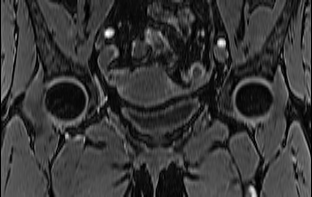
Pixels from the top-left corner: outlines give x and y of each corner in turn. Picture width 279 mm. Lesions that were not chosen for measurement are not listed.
[{"finding": "tumor-bearing uterus", "details": "53 mm in long axis", "outline": "<outline>141 65 151 65 163 72 175 85 170 92 174 97 152 106 138 106 128 102 117 91 121 78</outline>"}]
Tissue diagnosis of the tumor in the uterus: endometrial carcinoma, endometrioid type.
Coronal reformat of a post-contrast fat-suppressed T1-weighted MRI.